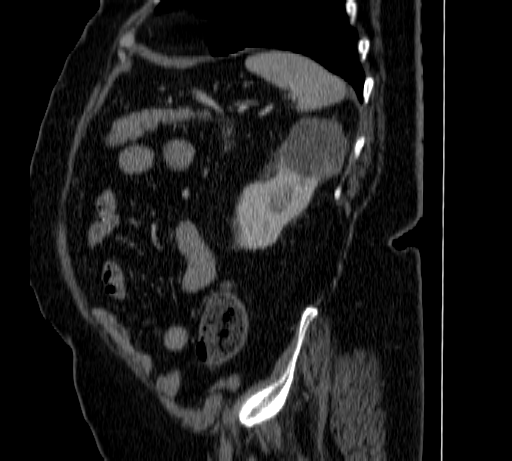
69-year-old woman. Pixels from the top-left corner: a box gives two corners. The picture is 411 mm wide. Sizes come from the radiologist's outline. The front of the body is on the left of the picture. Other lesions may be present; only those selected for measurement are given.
FINDINGS: Mass in the left kidney: 5.7 cm in long axis, averaging 30 HU; box x1=281 y1=115 x2=346 y2=180.
Sagittal reformat of a contrast-enhanced CT, soft-tissue window (W 450, L 110).